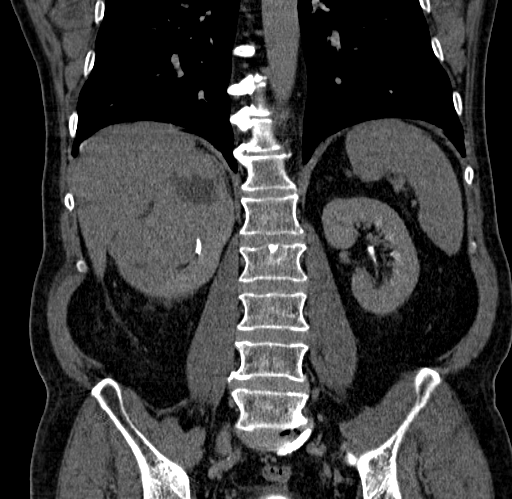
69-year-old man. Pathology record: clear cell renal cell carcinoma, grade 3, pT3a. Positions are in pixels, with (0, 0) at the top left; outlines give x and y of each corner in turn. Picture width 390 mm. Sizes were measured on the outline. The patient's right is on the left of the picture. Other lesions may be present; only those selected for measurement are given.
- Right renal mass: 68 mm in long axis, averaging 60 HU; <outline>155 210 182 218 187 233 194 235 196 256 177 267 187 269 180 284 160 293 138 292 126 281 116 259 108 251 110 240 116 237 120 227</outline>
- Mass in the right kidney: 71 × 58 mm, about 50 HU; <outline>189 152 207 152 212 155 213 162 224 177 228 188 226 191 233 201 234 209 232 227 222 238 196 237 197 235 189 233 186 229 184 218 153 206 156 188 164 183 171 167 184 159</outline>
Delayed-phase CT, coronal reformat, soft-tissue window (W 450, L 110).